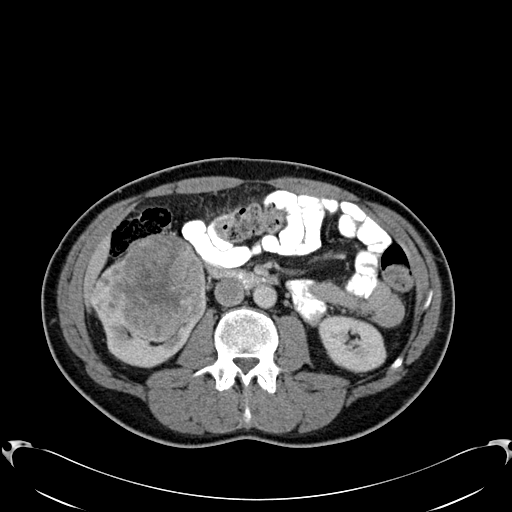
CT, axial slice, soft-tissue window.
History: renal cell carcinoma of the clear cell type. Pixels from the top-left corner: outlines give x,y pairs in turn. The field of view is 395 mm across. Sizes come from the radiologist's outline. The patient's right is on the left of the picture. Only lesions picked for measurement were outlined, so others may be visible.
- Outer part of the outlined region in the right kidney: outline (114,305,122,308,124,314,123,320,118,323,112,323,108,322,105,319,104,314,105,309,107,307)
- Tumor in the right kidney: 87 × 82 mm; outline (155,235,177,238,191,248,200,265,204,286,203,310,200,316,185,331,161,340,138,336,130,329,122,306,113,302,101,304,93,292,100,276,108,267,119,262,132,244)